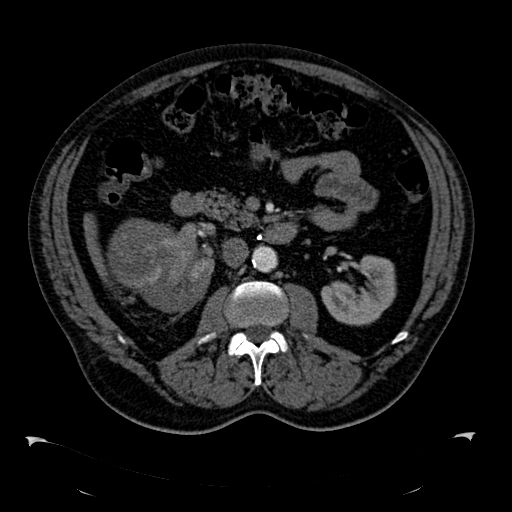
Picture 1: Axial slice of a contrast-enhanced CT, soft-tissue window (W 450, L 110), mean of 3 thin slices.
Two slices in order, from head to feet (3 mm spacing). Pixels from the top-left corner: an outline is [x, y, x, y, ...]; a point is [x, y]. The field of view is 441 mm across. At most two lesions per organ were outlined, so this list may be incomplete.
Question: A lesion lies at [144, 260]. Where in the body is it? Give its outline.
Answer: Tumor in the right kidney, 96 × 68 mm, averaging 45 HU; outline [130, 219, 147, 220, 178, 233, 199, 257, 204, 248, 212, 249, 214, 263, 209, 283, 192, 308, 179, 312, 161, 310, 151, 305, 138, 288, 126, 285, 113, 277, 108, 266, 106, 248, 110, 234, 117, 225].
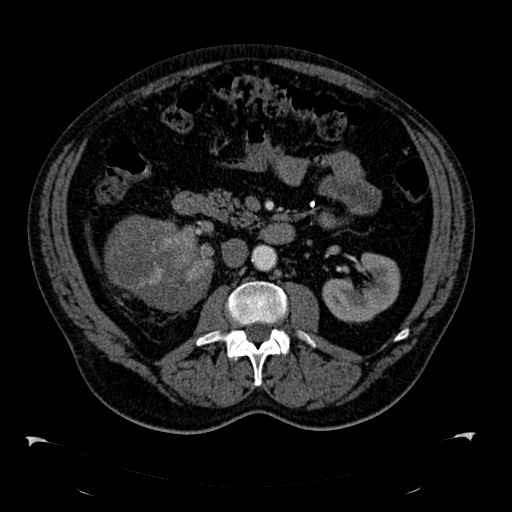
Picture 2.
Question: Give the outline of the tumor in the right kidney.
Answer: Outline [131, 216, 142, 216, 176, 225, 189, 238, 198, 256, 204, 247, 212, 247, 213, 266, 204, 297, 188, 309, 169, 312, 151, 305, 137, 293, 111, 281, 105, 272, 104, 252, 108, 235, 115, 224], 99 mm in long axis, mean 45 HU.
Pathology of the tumor in the right kidney: clear cell renal cell carcinoma.